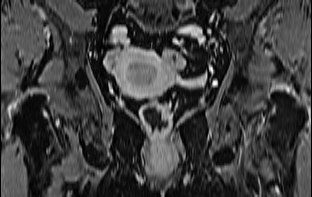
Post-contrast fat-suppressed T1-weighted MRI, coronal reformat.
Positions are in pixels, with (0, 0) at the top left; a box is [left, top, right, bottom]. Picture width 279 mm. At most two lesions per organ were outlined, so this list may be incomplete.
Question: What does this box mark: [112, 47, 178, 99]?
Answer: Uterus (wall and tumor together), 6.0 × 4.7 cm.
Pathology of the tumor in the uterus: endometrioid adenocarcinoma of the endometrium.